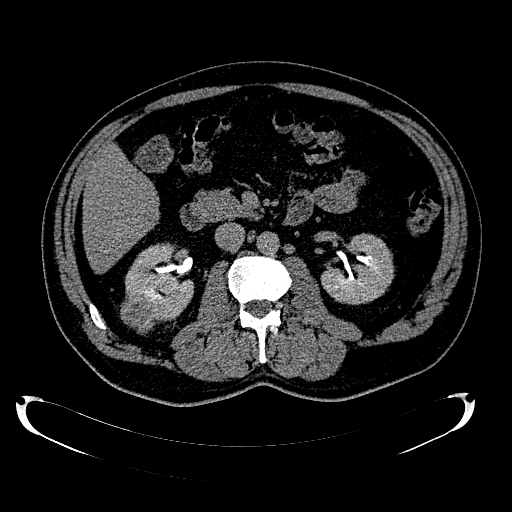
Picture 1: Contrast-enhanced CT (delayed phase), axial slice, soft-tissue window.
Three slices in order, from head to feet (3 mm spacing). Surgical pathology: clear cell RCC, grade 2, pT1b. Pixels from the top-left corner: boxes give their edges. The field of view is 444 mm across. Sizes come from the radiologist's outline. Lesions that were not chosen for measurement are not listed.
The picture shows a mass in the right kidney, 3.8 × 3.1 cm; box (left=120, top=295, right=162, bottom=333).
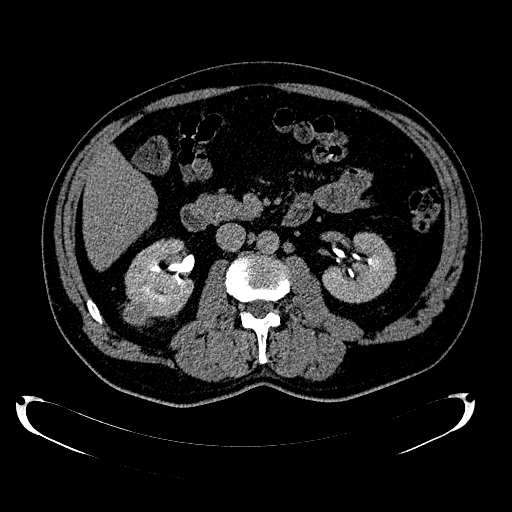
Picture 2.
The outer part of the mass in the right kidney is seen (2.7 × 2.3 cm); box (left=124, top=299, right=154, bottom=325).
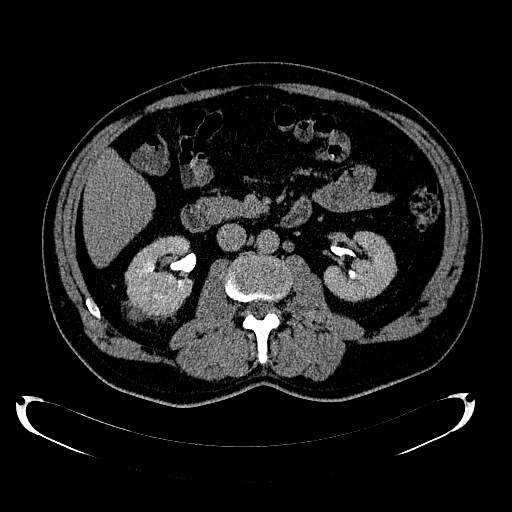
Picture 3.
The edge of the mass in the right kidney is seen (1.4 × 1.3 cm); box (left=129, top=306, right=143, bottom=320).